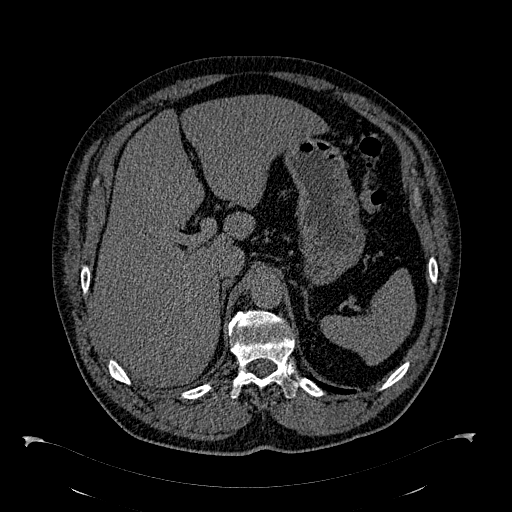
Delayed-phase CT, axial slice, soft-tissue window.
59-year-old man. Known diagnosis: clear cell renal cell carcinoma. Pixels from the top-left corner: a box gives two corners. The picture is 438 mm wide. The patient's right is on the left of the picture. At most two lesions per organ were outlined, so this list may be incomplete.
- Lesion in the right adrenal gland: 1.1 cm in long axis; box x1=222 y1=278 x2=234 y2=287